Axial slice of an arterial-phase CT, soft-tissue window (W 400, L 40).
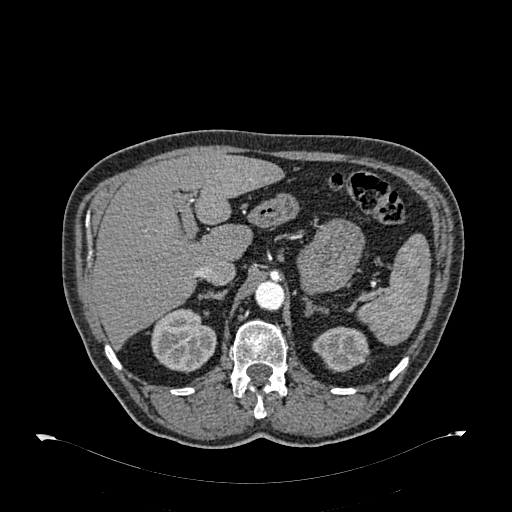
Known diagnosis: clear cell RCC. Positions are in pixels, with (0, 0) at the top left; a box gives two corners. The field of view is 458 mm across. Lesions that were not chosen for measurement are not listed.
[{"finding": "retroperitoneal lymph node", "details": "0.7 × 0.6 cm", "box": "x1=278 y1=254 x2=283 y2=261"}]